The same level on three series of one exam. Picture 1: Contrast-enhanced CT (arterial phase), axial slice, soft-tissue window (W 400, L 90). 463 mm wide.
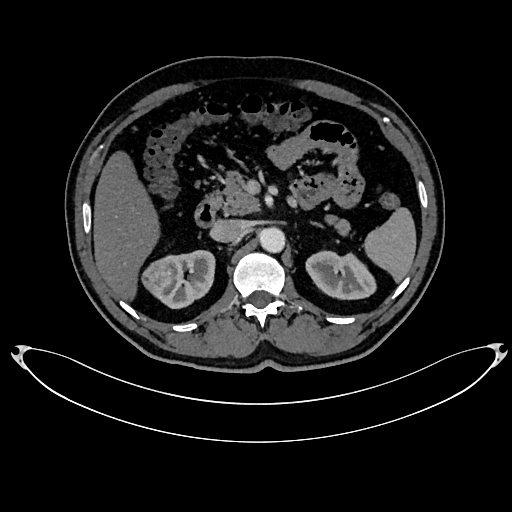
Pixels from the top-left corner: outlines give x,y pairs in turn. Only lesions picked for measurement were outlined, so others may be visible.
Right renal mass: 30 mm in long axis, about 105 HU; outline (162,262,167,264,172,274,172,280,165,289,159,293,153,293,144,286,142,281,142,275,146,268,151,264).
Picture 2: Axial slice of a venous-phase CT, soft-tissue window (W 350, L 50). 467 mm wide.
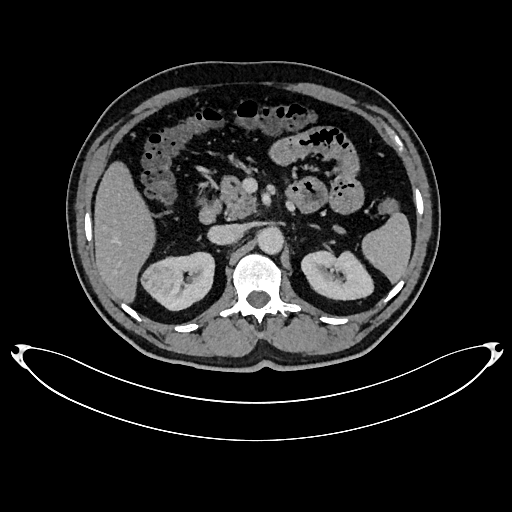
The picture shows a right renal mass, 33 × 30 mm, mean 95 HU; outline (164,264,169,265,173,267,176,277,175,287,172,293,166,296,159,296,150,293,147,291,142,284,142,275,143,273,148,267,153,265).
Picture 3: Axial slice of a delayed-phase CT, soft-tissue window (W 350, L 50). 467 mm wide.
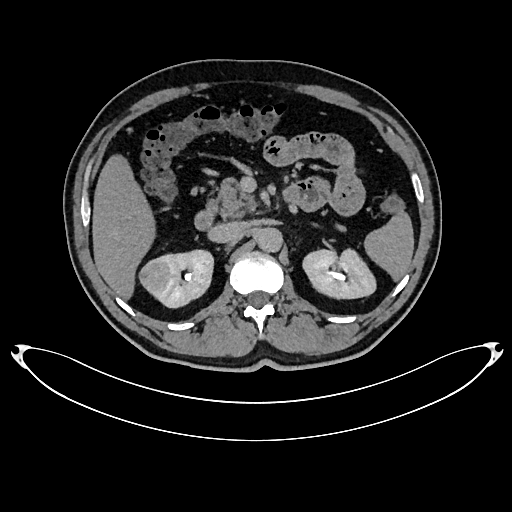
A right renal mass is seen (33 × 29 mm, mean 85 HU); outline (164,260,167,263,171,273,167,288,161,293,151,293,142,285,139,279,139,272,144,266,156,261).
The right renal mass measures 105 HU on picture 1 (arterial phase), 95 HU on picture 2 (venous phase) and 85 HU on picture 3 (delayed phase).
Pathology of the right renal mass: renal cell carcinoma of the clear cell type.